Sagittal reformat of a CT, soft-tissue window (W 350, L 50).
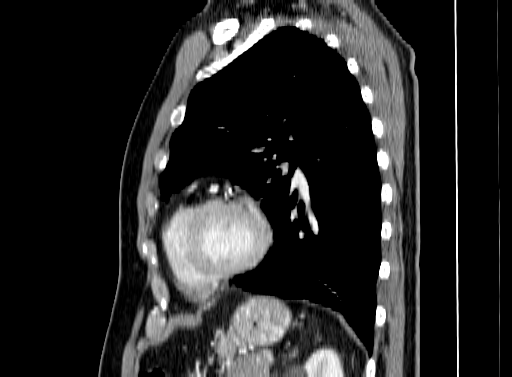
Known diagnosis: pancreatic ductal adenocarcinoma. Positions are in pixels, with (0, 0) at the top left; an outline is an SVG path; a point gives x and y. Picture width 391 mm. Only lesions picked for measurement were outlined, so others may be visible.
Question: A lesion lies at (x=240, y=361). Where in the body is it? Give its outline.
Answer: Part of the tumor in the pancreas at the edge of the picture; outline M249 353H264L272 359L265 370L267 376H232L227 370L234 364L235 358Z.